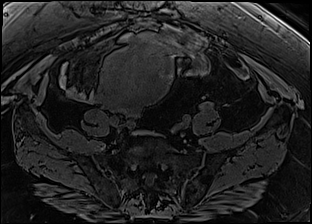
Picture 1: Axial slice of a post-contrast fat-suppressed T1-weighted MRI.
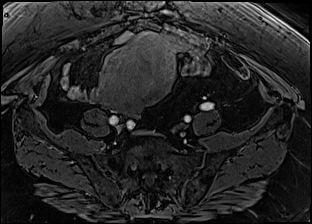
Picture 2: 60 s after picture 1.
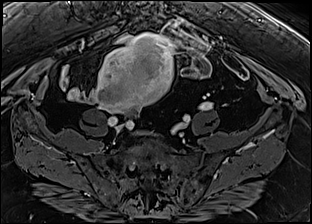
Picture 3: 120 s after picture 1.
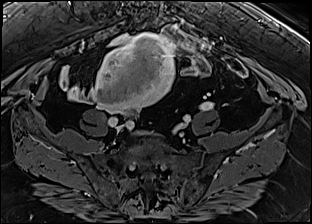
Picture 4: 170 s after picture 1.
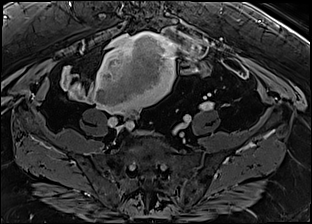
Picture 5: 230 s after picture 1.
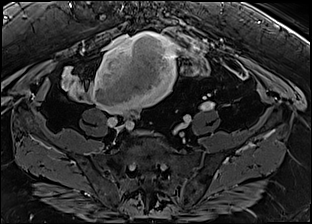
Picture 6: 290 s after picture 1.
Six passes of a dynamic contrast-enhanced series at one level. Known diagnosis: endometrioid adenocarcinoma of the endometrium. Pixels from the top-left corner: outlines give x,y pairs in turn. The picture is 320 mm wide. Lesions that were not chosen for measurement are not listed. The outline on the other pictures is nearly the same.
- Tumor-bearing uterus: 10.3 × 7.1 cm; outline (142,31,154,32,172,41,177,50,176,73,170,91,163,99,150,106,119,114,109,113,94,103,91,97,95,76,106,52)
Signal of the tumor-bearing uterus, relative to picture 1: 1.3× on picture 2, 2.5× on picture 3, 2.4× on picture 4, 2.4× on picture 5 and 2.3× on picture 6.